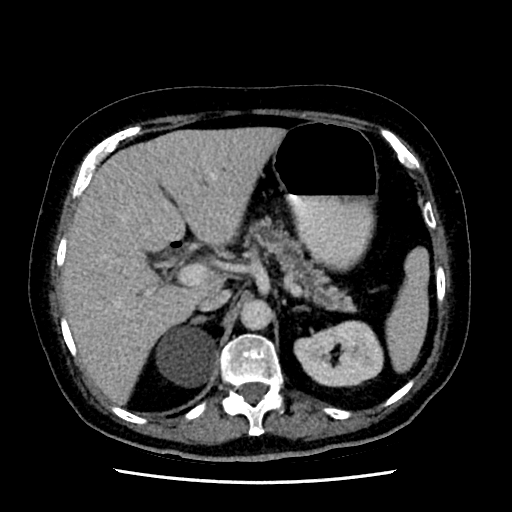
Picture 1: Axial slice of a contrast-enhanced CT, soft-tissue window (W 300, L 70).
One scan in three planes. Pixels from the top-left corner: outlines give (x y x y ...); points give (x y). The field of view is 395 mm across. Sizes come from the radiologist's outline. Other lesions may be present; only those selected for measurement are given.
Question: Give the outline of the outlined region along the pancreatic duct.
Answer: Outline (259 221 297 240 316 281 333 298 333 304 325 306 306 294 295 279 284 253 253 234 252 222).
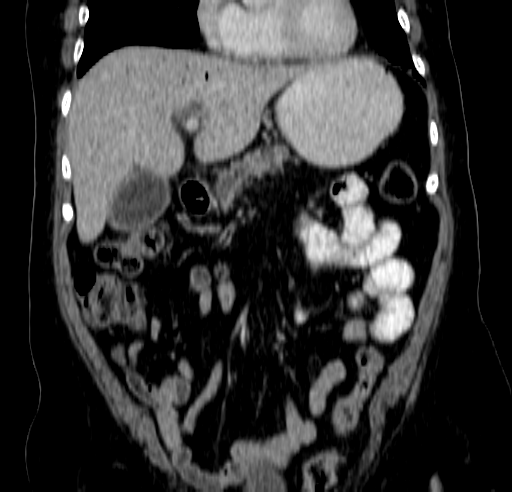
Picture 2: Coronal reformat of a contrast-enhanced CT, soft-tissue window (W 300, L 70).
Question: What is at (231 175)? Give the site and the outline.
Answer: Outlined region along the pancreatic duct; outline (280 146 288 153 278 158 265 158 248 169 226 193 221 189 220 179 225 172 254 157 263 149).
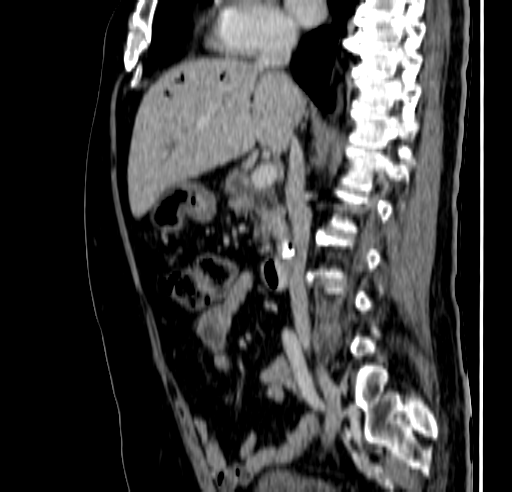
Picture 3: Sagittal reformat of a contrast-enhanced CT, soft-tissue window (W 300, L 70).
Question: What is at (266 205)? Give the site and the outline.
Answer: Outlined region along the pancreatic duct; outline (232 172 237 172 254 190 268 198 274 209 261 209 251 203 247 198 235 193 231 182).